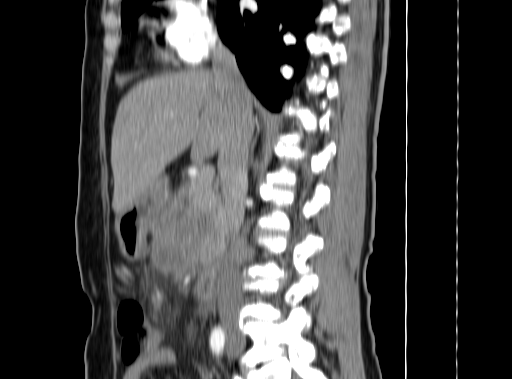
Contrast-enhanced CT, sagittal reformat, soft-tissue window.
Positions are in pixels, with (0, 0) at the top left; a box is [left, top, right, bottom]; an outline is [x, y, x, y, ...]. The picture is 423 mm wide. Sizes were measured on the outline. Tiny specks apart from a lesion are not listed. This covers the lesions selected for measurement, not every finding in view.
- Edge of the mesenteric lymph node: 8 × 5 mm; box [181, 174, 188, 181]
- Tumor in the head of the pancreas: 78 × 64 mm; outline [167, 201, 192, 201, 195, 202, 191, 205, 224, 204, 225, 209, 224, 213, 226, 215, 229, 235, 226, 246, 221, 251, 224, 255, 213, 264, 197, 267, 184, 273, 166, 275, 153, 267, 151, 261, 149, 260, 152, 254, 153, 239, 150, 235, 151, 233, 150, 224, 164, 211]
The tumor in the head of the pancreas proved to be ductal adenocarcinoma of the pancreas.